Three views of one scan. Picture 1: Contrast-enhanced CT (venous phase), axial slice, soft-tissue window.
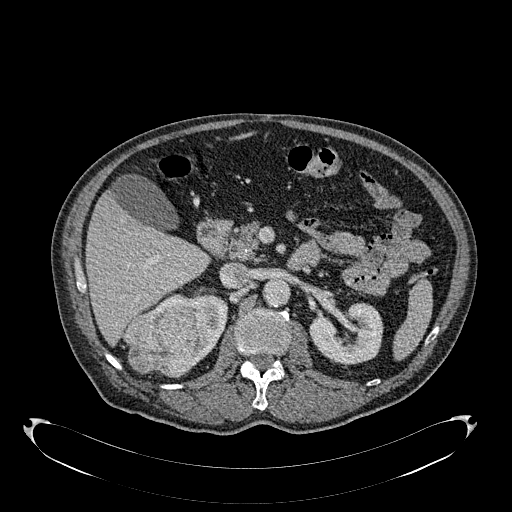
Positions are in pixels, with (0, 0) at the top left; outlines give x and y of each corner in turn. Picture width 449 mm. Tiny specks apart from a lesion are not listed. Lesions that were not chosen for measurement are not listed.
FINDINGS:
1. Right renal mass (no. 1): 77 × 69 mm; <outline>171 297 185 297 192 305 192 321 199 343 199 358 196 364 184 373 173 376 157 369 145 372 135 369 129 360 132 347 124 335 127 324 151 312</outline>.
2. Edge of the right renal mass (no. 2): 30 mm in long axis; <outline>201 307 206 307 210 309 213 322 213 334 210 339 206 340 203 340 198 337 196 328 195 314 197 309</outline>.
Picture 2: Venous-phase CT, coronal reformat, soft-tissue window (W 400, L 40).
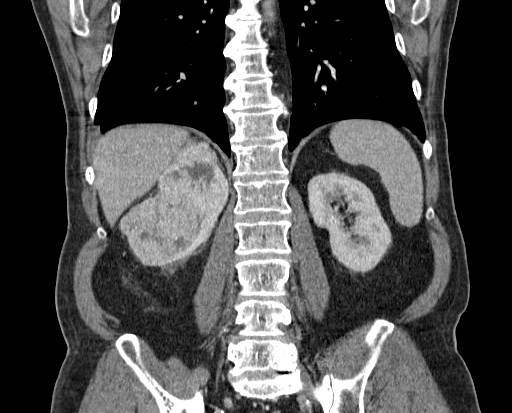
FINDINGS:
1. Right renal mass (no. 1): 74 × 68 mm; <outline>161 188 169 188 195 211 198 216 199 231 203 234 195 238 190 250 166 265 144 265 137 258 119 226 120 222 138 203 154 196</outline>.
2. A right renal mass (no. 2) is seen (71 × 52 mm); <outline>187 140 205 143 203 145 217 162 228 183 226 202 216 215 198 215 197 211 157 177 181 152</outline>.
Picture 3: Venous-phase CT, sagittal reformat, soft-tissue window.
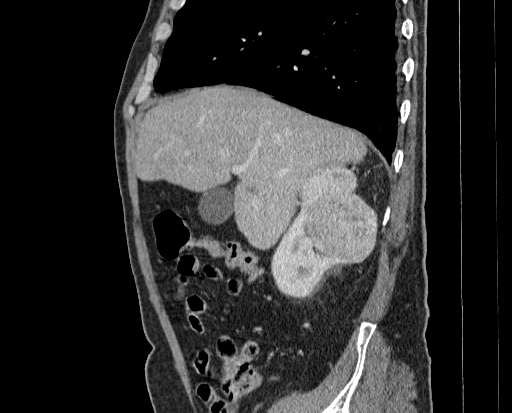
FINDINGS:
1. The outer part of the right renal mass (no. 2) is seen (48 × 23 mm); <outline>338 163 351 171 355 178 350 184 335 188 318 188 301 183 306 180 304 179 304 176 312 176 313 172 317 170 317 164</outline>.
2. A right renal mass (no. 1) is seen (76 × 59 mm); <outline>350 187 374 211 375 240 362 261 349 264 339 263 325 255 309 239 299 221 302 217 298 215 305 196</outline>.
Over the whole scan the right renal mass (no. 1) measures 79 × 69 mm across and 69 mm from top to bottom, about 150 mL.
IMPRESSION: Pathology of the right renal mass (no. 2): renal cell carcinoma of the clear cell type.